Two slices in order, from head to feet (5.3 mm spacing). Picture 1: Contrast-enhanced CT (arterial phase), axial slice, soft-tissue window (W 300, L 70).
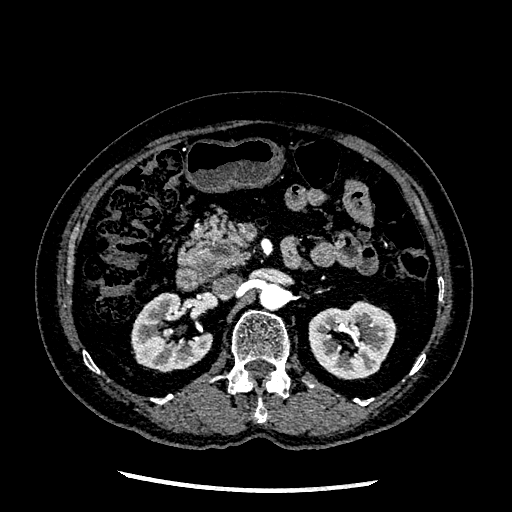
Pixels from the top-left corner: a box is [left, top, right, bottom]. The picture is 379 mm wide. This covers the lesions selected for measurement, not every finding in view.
Measured lesion: A pancreatic head mass is seen (20 × 20 mm, averaging 65 HU); box [196, 252, 221, 277].
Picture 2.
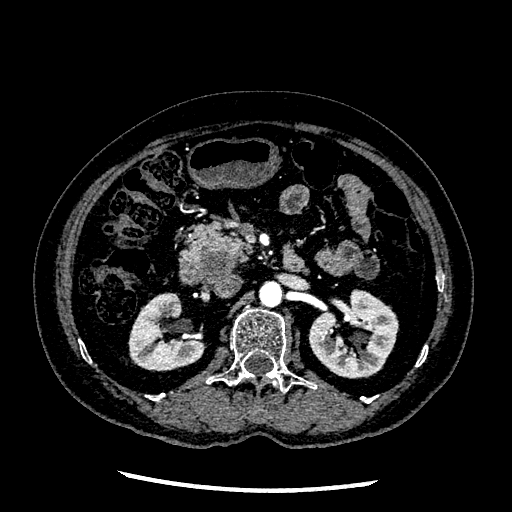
The picture shows a pancreatic head mass, 30 mm in long axis, mean 55 HU; box [196, 249, 235, 282].
Pathology of the pancreatic head mass: ductal adenocarcinoma of the pancreas.